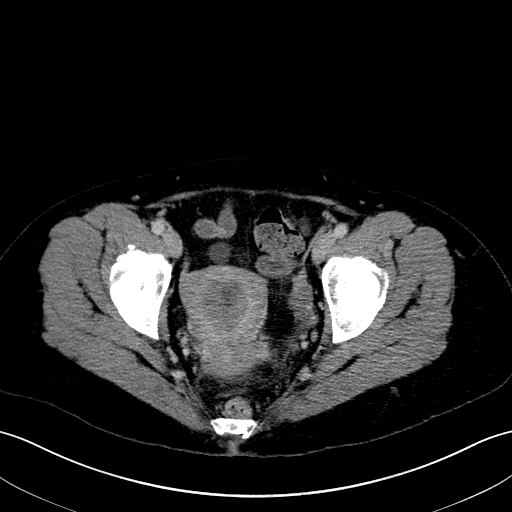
Picture 1: Axial slice of a contrast-enhanced CT, soft-tissue window.
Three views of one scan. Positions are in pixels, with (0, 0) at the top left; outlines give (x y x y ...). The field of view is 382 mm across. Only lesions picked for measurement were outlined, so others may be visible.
The uterus (wall and tumor together) is seen (10.1 cm in long axis); outline (214 242 231 244 229 263 260 274 266 281 266 317 260 328 241 348 235 372 226 376 213 376 204 370 203 347 188 327 189 314 180 290 180 280 185 272 203 271 213 266 207 250).
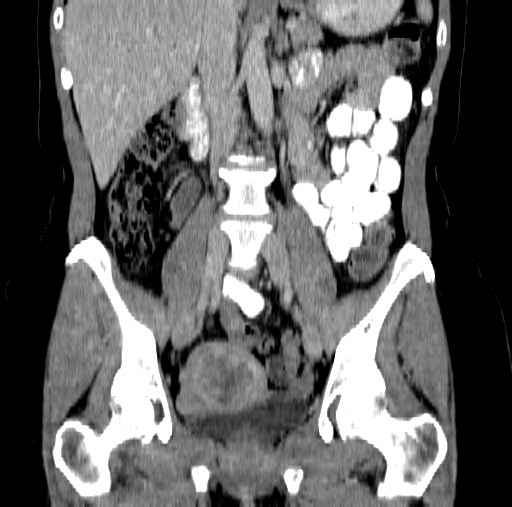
Picture 2: Coronal reformat of a contrast-enhanced CT, soft-tissue window.
The picture shows the uterus (wall and tumor together), 7.2 × 5.7 cm; outline (219 338 227 345 240 346 249 351 263 367 267 380 265 385 271 392 262 395 263 400 257 405 235 413 209 413 203 417 186 417 177 408 176 400 182 387 178 380 180 371 194 347 201 342).
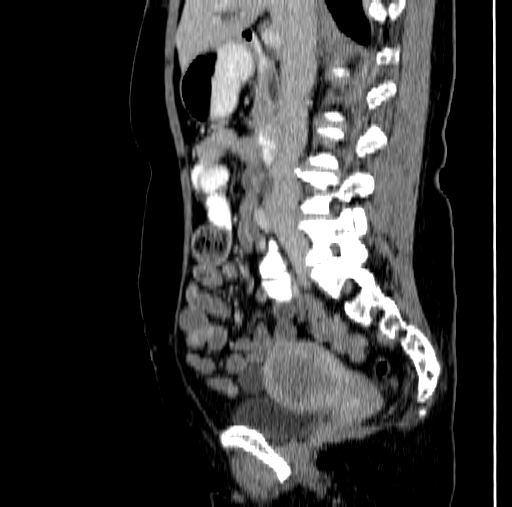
Picture 3: Sagittal reformat of a contrast-enhanced CT, soft-tissue window (W 300, L 70).
The picture shows the uterus (wall and tumor together), 11.0 cm in long axis; outline (299 338 307 338 312 345 322 346 355 373 364 375 380 391 383 401 381 409 363 421 350 426 337 426 333 424 339 421 336 417 325 417 319 413 296 413 279 405 265 390 259 393 245 393 238 381 238 376 252 366 263 364 265 359 278 347).
Over the whole scan the uterus (wall and tumor together) measures 10.3 × 7.2 × 6.6 cm (long axis, short axis, height), about 150 mL.
Pathology of the tumor in the uterus: endometrioid endometrial carcinoma.